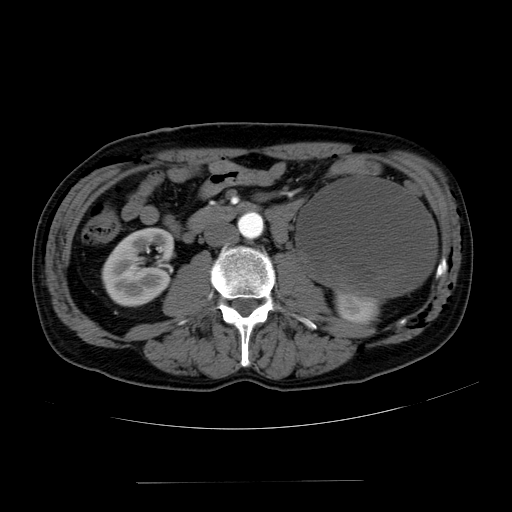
Picture 1: Axial slice of a contrast-enhanced CT, soft-tissue window (W 400, L 90).
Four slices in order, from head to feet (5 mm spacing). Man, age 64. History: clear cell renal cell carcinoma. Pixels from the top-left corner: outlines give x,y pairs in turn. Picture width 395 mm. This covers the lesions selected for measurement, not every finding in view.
- Lesion in the left kidney: 11.2 × 9.2 cm, mean 25 HU; outline (373,176,391,181,412,193,427,209,436,230,436,256,428,277,410,291,384,297,330,287,313,279,300,262,295,233,301,210,317,190,342,178)
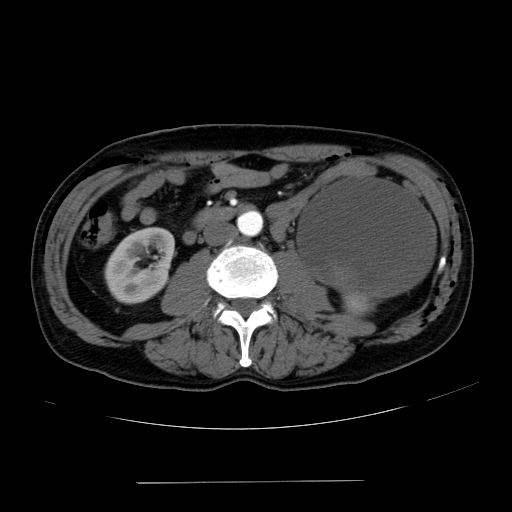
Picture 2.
- Lesion in the left kidney: 10.9 cm in long axis, about 25 HU; outline (375,177,401,186,420,201,432,218,436,236,432,263,420,282,390,296,372,296,340,289,311,275,298,251,297,225,304,206,329,184,344,179)
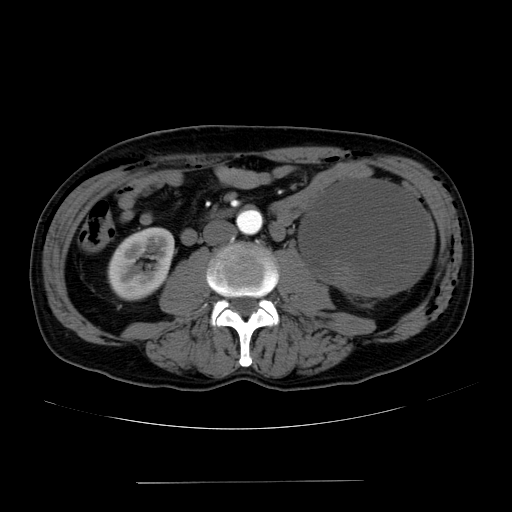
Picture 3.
- Lesion in the left kidney: 10.6 cm in long axis, averaging 25 HU; outline (364,177,387,181,402,187,426,210,432,221,435,241,430,264,417,282,390,295,373,296,330,285,317,279,308,269,298,240,300,222,310,203,339,182)
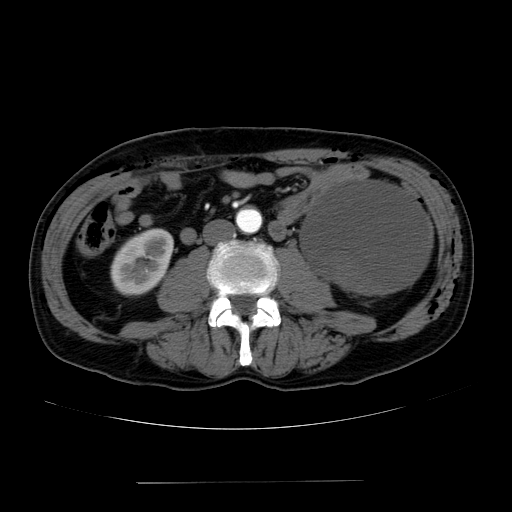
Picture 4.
- Lesion in the left kidney: 10.3 × 8.8 cm, averaging 25 HU; outline (366,179,390,183,410,194,425,210,432,230,431,251,425,267,409,285,386,294,357,292,326,279,307,262,300,242,302,224,321,196,343,183)